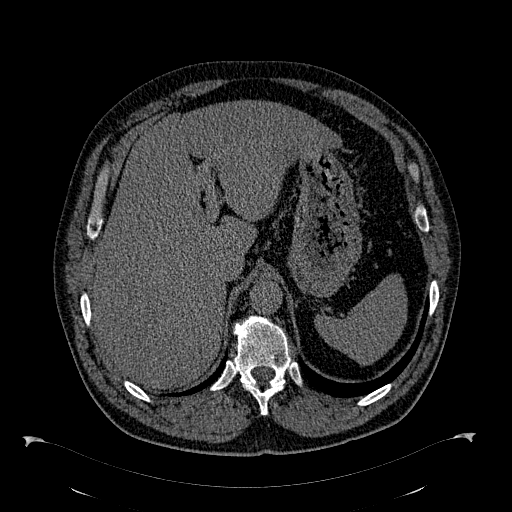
Picture 1: Contrast-enhanced CT (delayed phase), axial slice, soft-tissue window (W 450, L 110).
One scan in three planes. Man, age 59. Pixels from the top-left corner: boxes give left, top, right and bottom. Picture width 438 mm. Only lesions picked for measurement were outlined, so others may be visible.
Selected for measurement: Lesion in the spine: 12 mm in long axis, averaging 55 HU; <box>273 353 286 366</box>.
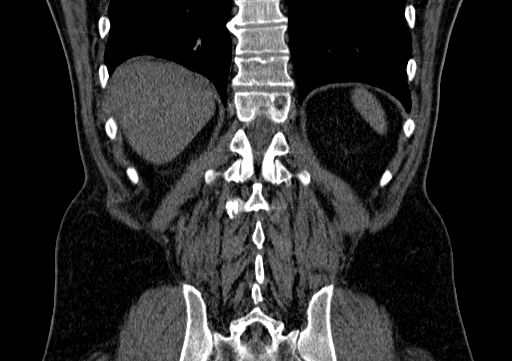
Picture 2: Coronal reformat of a delayed-phase CT, soft-tissue window (W 450, L 110).
The picture shows a lesion in the spine, 13 × 10 mm, mean 30 HU; <box>273 96 286 109</box>.
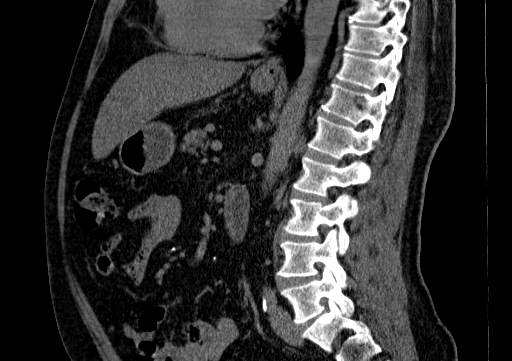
Picture 3: Sagittal reformat of a contrast-enhanced CT (delayed phase), soft-tissue window (W 450, L 110).
The picture shows a lesion in the spine, 14 × 10 mm, about 45 HU; <box>353 96 365 110</box>.
In three dimensions the lesion in the spine is 12 × 11 × 13 mm (long axis, short axis, height), with a volume near 0.8 mL.